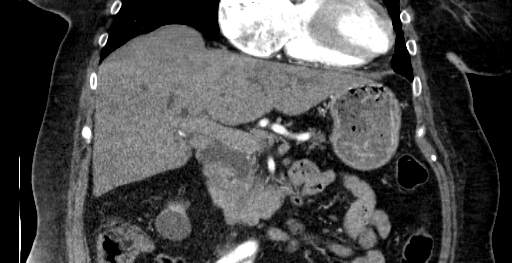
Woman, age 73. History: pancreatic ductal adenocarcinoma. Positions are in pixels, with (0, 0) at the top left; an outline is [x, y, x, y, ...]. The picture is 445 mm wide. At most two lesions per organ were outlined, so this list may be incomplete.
[{"finding": "mass in the head of the pancreas", "details": "29 × 14 mm", "outline": "[243, 191, 259, 191, 260, 200, 251, 206, 242, 206, 228, 200]"}]
Contrast-enhanced CT, coronal reformat, soft-tissue window.